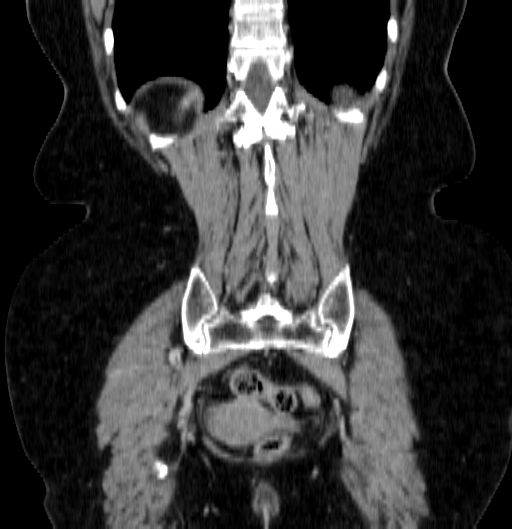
Coronal reformat of a CT, soft-tissue window (W 350, L 50).
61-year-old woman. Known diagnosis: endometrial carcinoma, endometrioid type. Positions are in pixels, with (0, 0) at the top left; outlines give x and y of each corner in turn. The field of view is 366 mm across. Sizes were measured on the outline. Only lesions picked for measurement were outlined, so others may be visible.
Region outlined for the tumor in the uterus: 51 × 35 mm, averaging 65 HU; <outline>234 399 253 400 269 412 269 418 280 425 261 439 238 447 217 439 209 426 214 408</outline>.